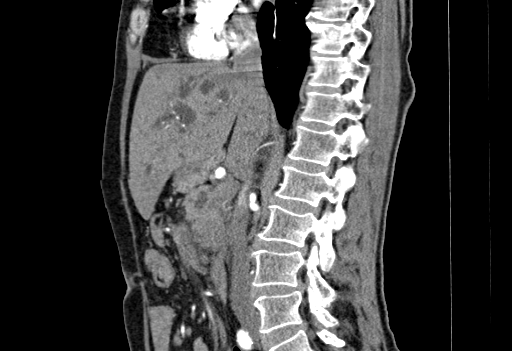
Contrast-enhanced CT, sagittal reformat, soft-tissue window (W 350, L 50).
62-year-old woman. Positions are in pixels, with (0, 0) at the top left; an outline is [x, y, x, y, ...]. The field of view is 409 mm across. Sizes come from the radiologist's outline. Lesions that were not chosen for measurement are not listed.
Measured lesions: The picture shows a lesion in the liver, 15 × 11 mm; outline [204, 80, 209, 80, 214, 82, 214, 87, 209, 94, 200, 94, 197, 86]. A mass in the head of the pancreas is seen (38 × 28 mm); outline [189, 211, 207, 211, 226, 219, 224, 222, 229, 232, 227, 236, 228, 237, 222, 246, 209, 247, 194, 239, 196, 234, 193, 230, 194, 225, 190, 222, 190, 218, 186, 216, 189, 214].
Pathology of the mass in the head of the pancreas: pancreatic ductal adenocarcinoma.